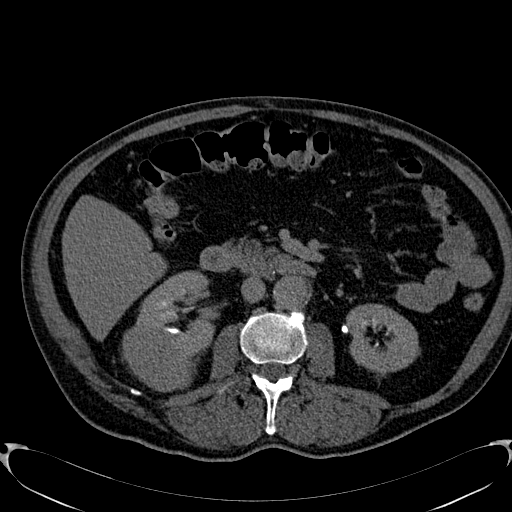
Picture 1: Delayed-phase CT, axial slice, soft-tissue window (W 450, L 110), mean of 3 thin slices.
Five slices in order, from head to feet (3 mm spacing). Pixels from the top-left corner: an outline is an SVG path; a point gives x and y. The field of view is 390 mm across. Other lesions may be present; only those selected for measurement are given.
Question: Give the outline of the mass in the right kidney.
Answer: Outline M134 326H157L185 340L188 351L189 377L183 388L174 391L158 390L137 376L123 354V338L127 329Z, 6.1 × 4.5 cm.
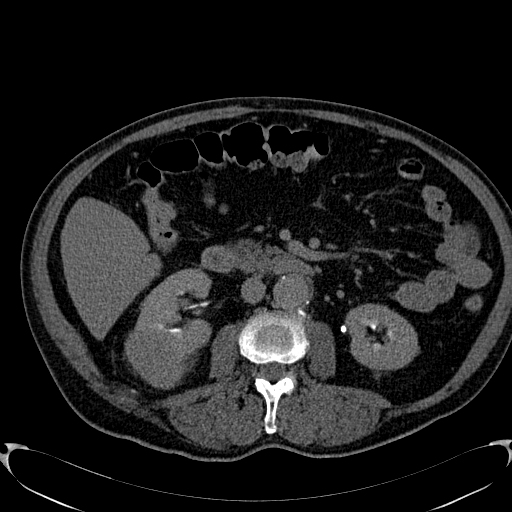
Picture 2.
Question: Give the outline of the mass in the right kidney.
Answer: Outline M144 328H161L182 340L184 354L177 383L169 386H155L133 368L125 353V342L131 333Z, 5.1 × 4.2 cm.
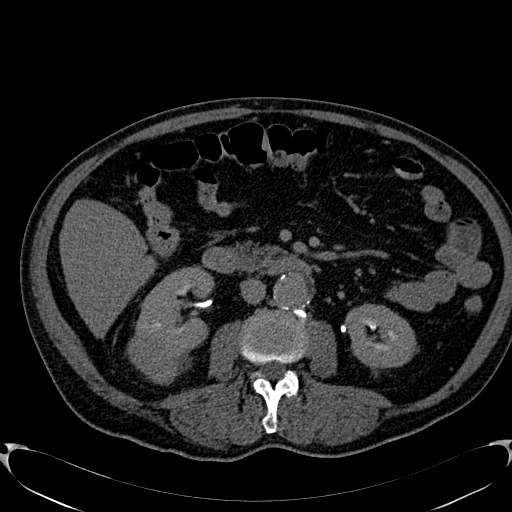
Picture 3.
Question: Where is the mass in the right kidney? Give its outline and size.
Answer: Outline M157 327L167 329L180 340L181 350L176 376L172 382L167 384L155 382L138 370L132 362L127 346L129 340L142 329Z, 4.7 × 4.0 cm.
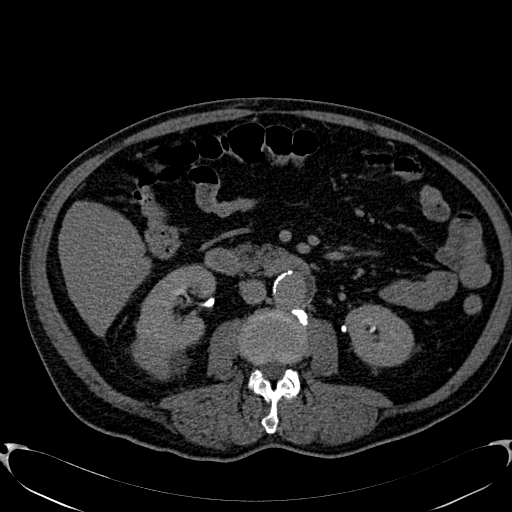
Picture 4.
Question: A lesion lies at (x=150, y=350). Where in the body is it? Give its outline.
Answer: Outer part of the mass in the right kidney, 3.8 cm in long axis; outline M154 333L165 336L170 349L168 377L162 379L156 378L134 359L132 348L139 336Z.
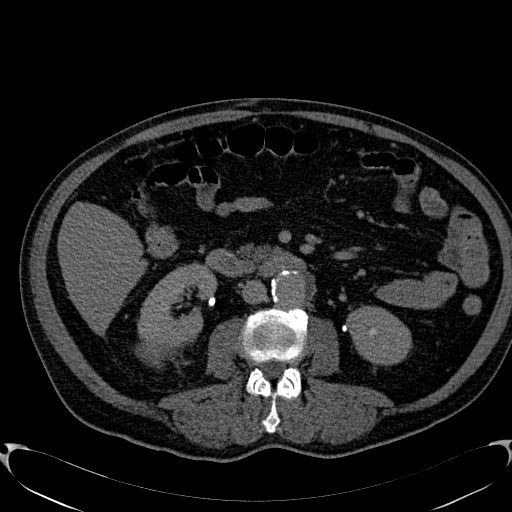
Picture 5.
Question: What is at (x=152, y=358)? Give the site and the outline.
Answer: Outer part of the mass in the right kidney, 2.7 cm in long axis; outline M151 336L160 339L163 342L164 346V358L163 363L160 367L153 368L146 364L137 357L136 353V347L139 340L141 338Z.